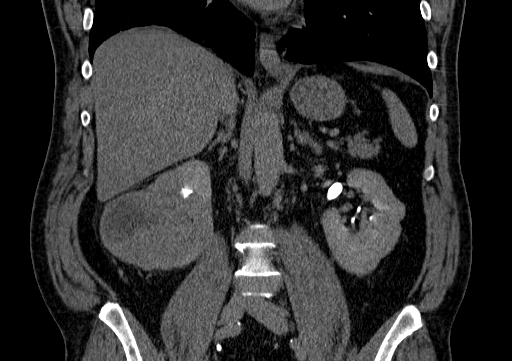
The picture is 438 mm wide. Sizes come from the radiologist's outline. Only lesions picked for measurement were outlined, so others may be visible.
A right renal mass is seen (113 × 76 mm). Lesion in the right adrenal gland: 13 × 7 mm.
The right renal mass proved to be clear cell renal cell carcinoma.
Coronal reformat of a contrast-enhanced CT (delayed phase), soft-tissue window.